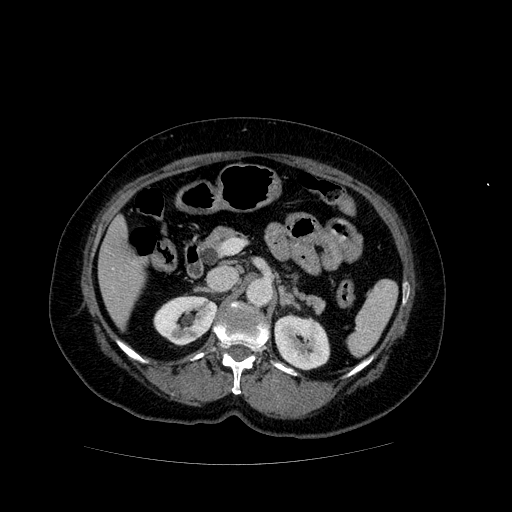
Axial slice of a venous-phase CT, soft-tissue window (W 400, L 90).
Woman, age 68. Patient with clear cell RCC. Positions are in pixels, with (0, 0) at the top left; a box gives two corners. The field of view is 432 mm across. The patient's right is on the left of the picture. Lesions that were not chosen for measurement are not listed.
A right renal mass is seen (1.3 × 1.1 cm); box x1=170 y1=327 x2=185 y2=339.